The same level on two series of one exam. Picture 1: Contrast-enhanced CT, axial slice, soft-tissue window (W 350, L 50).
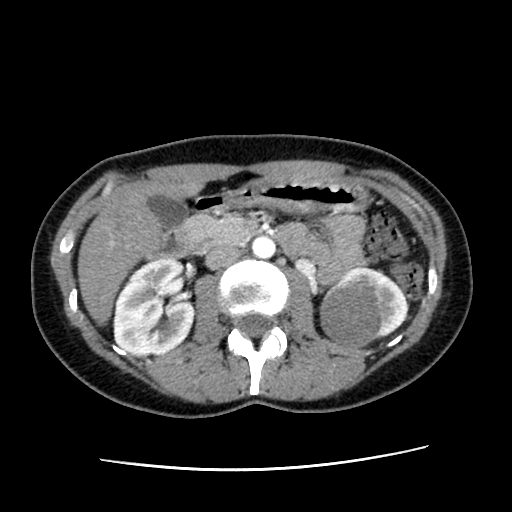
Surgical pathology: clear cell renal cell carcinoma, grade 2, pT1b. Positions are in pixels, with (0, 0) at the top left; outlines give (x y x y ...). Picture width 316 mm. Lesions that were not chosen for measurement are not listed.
Selected for measurement:
- Left renal mass: 4.0 × 3.6 cm, about 45 HU; outline (339 286 351 286 374 297 380 311 380 325 371 341 360 345 344 344 325 333 320 313 328 292)
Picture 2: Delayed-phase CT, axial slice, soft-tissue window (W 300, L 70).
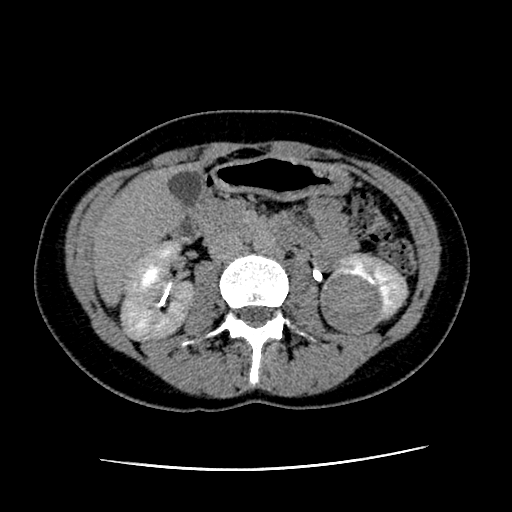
- Left renal mass: 3.9 cm in long axis, mean 70 HU; outline (351 273 366 277 379 289 382 299 381 312 377 321 366 330 344 332 326 319 321 306 322 291 327 281 337 275)
The left renal mass measures 45 HU on picture 1 and 70 HU on picture 2 (delayed phase).